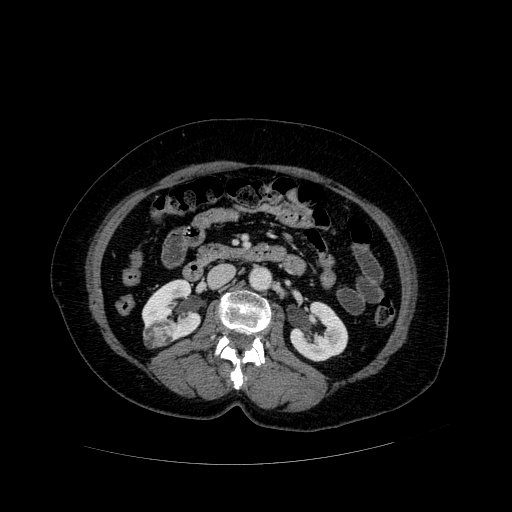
Axial slice of a venous-phase CT, soft-tissue window (W 400, L 90).
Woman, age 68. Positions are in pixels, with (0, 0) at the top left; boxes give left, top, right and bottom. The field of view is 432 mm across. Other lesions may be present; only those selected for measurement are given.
[{"finding": "lesion in the right kidney", "details": "29 × 23 mm, about 90 HU", "box": "<box>143 319 173 347</box>"}]